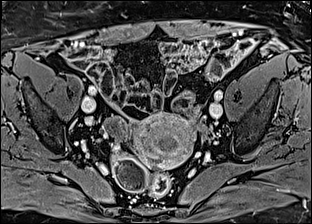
Picture 1: Post-contrast fat-suppressed T1-weighted MRI, axial slice. 279 mm wide.
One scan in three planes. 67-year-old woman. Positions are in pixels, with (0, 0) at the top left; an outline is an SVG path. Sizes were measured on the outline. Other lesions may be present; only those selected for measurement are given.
The tumor-bearing uterus is seen (60 × 52 mm); outline M157 112L183 117L192 124L196 134L192 154L176 167L165 170L150 168L141 162L133 151L129 136L131 126Z.
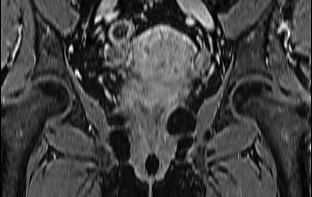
Picture 2: Post-contrast fat-suppressed T1-weighted MRI, coronal reformat. 279 mm wide.
The picture shows the tumor-bearing uterus, 76 × 58 mm; outline M160 22H169L170 26L187 34L195 47L191 66L185 72L186 77L167 94L170 99L169 104H151V94L137 72L131 68L128 59L130 43L149 27Z.
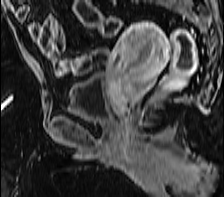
Picture 3: Post-contrast fat-suppressed T1-weighted MRI, sagittal reformat. 200 mm wide.
Tumor-bearing uterus: 82 × 49 mm; outline M151 20L162 29L170 45L167 62L152 80L138 85L132 94L134 104H114L108 99L105 83L112 50L124 29L132 22Z.
Over the whole scan the tumor-bearing uterus measures 62 × 53 × 76 mm (long axis, short axis, height), about 110 mL.
Pathology of the tumor in the uterus: endometrioid adenocarcinoma of the endometrium.